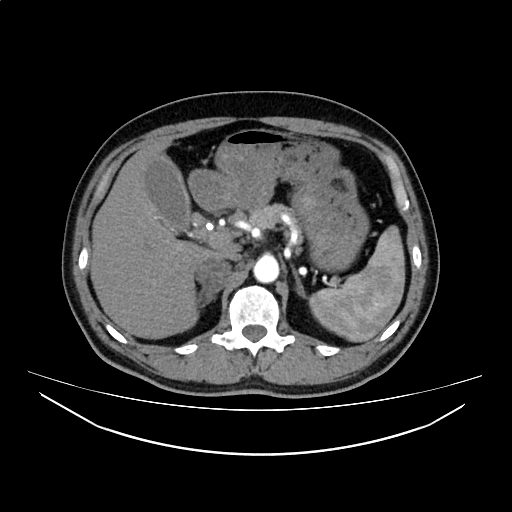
Picture 1: Contrast-enhanced CT, axial slice, soft-tissue window (W 350, L 50).
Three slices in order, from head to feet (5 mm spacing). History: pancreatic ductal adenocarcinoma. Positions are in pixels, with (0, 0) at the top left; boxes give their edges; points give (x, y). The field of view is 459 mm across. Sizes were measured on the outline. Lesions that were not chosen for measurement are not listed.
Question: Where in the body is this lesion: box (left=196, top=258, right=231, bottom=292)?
Answer: Mass in the right adrenal gland, 34 × 30 mm.
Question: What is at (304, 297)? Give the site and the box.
Answer: Edge of the left adrenal lesion, 16 × 8 mm; box (left=295, top=283, right=305, bottom=298).
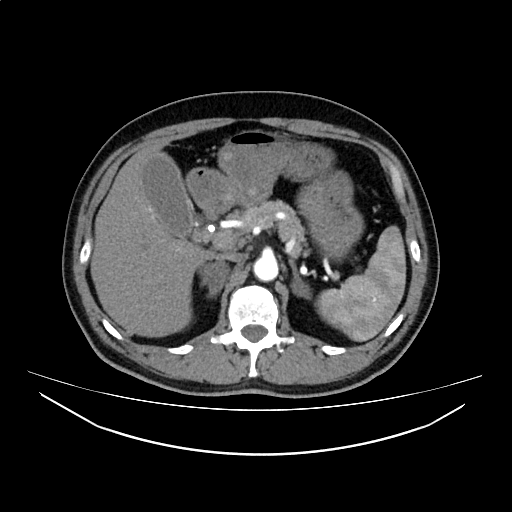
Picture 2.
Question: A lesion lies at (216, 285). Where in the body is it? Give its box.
Answer: Mass in the right adrenal gland, 33 × 25 mm; box (left=200, top=261, right=228, bottom=296).
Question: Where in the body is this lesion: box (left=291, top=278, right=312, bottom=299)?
Answer: Left adrenal lesion, 25 × 14 mm.
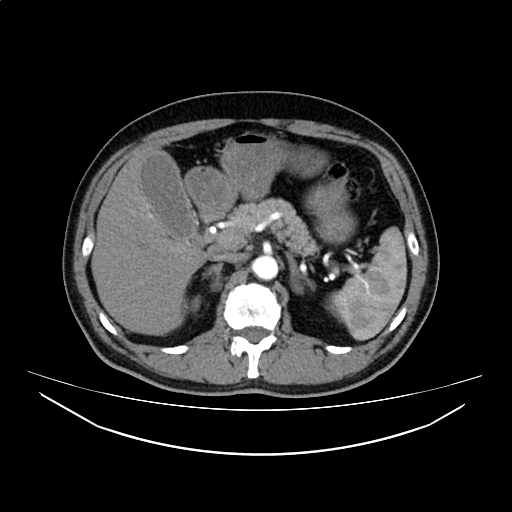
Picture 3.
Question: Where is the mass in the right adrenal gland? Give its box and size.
Answer: Box (left=202, top=262, right=223, bottom=291), 29 × 21 mm.
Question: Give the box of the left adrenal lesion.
Answer: Box (left=290, top=270, right=315, bottom=295), 27 × 18 mm.